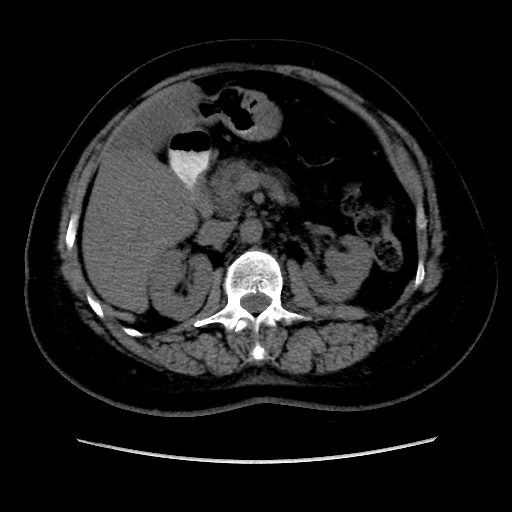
CT, axial slice, soft-tissue window (W 300, L 70).
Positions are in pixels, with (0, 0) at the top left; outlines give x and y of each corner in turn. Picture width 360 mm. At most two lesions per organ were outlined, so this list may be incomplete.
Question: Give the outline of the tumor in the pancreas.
Answer: <outline>234 162 244 162 248 167 248 170 244 178 236 183 228 183 223 177 224 166</outline>, 19 mm in long axis, averaging 15 HU.